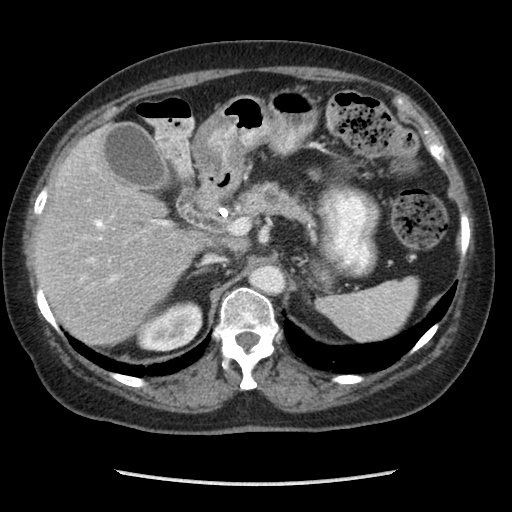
Picture 1: Contrast-enhanced CT, axial slice, soft-tissue window (W 400, L 40).
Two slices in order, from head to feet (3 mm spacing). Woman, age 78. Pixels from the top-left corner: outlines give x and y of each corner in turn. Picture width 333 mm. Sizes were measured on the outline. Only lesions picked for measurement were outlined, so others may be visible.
- Perihepatic lymph node (no. 1): 11 mm in short axis, mean 90 HU; <outline>227 236 243 237 249 241 249 248 245 253 237 252 223 241 223 238</outline>
- Outer part of the outlined region along the pancreatic duct: 14 × 12 mm; <outline>268 187 276 189 282 196 281 203 276 206 271 206 264 203 262 198 263 191</outline>
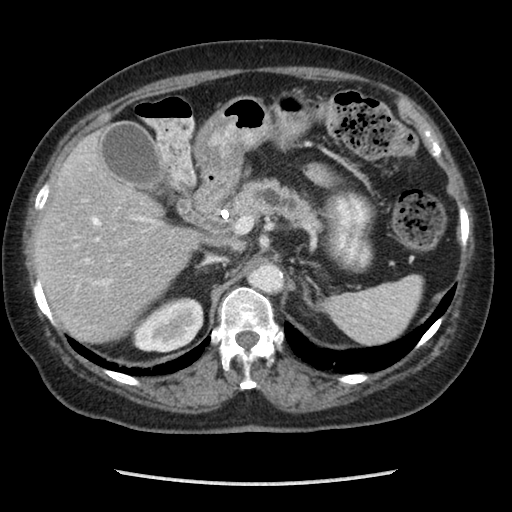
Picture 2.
- Perihepatic lymph node (no. 2): 16 × 9 mm, averaging 80 HU; <outline>215 234 224 234 229 237 230 241 226 246 217 247 206 243 206 237</outline>
- Perihepatic lymph node (no. 1): 8 mm in short axis, mean 100 HU; <outline>238 238 244 241 246 246 245 251 242 252 235 250 231 245 232 239</outline>
- Outlined region along the pancreatic duct: 31 × 12 mm, averaging 30 HU; <outline>271 187 283 195 293 196 297 201 297 207 292 211 286 211 258 203 253 198 253 192 260 188</outline>